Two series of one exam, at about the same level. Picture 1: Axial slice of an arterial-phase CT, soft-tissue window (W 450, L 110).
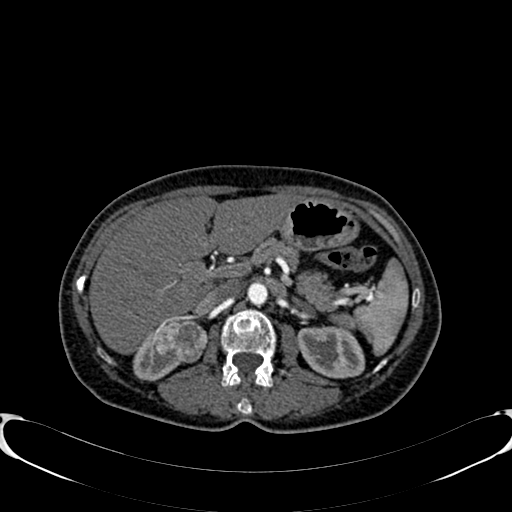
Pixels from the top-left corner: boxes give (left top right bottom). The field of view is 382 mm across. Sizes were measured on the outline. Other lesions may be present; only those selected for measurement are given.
Measured lesion:
- Right renal mass: 36 mm in long axis, about 100 HU; box (154 320 201 359)
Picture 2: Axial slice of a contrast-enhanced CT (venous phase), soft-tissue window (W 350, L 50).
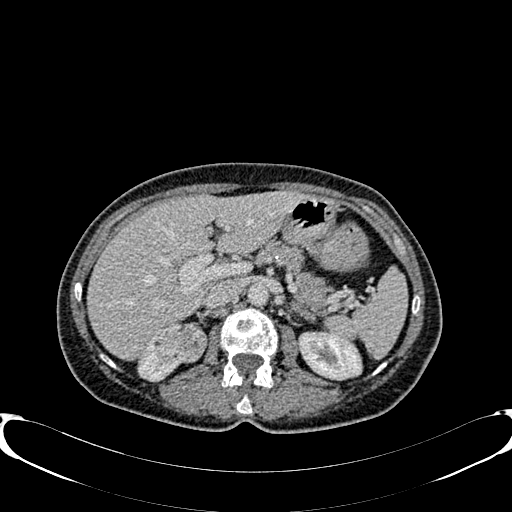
- Right renal mass: 38 mm in long axis, about 90 HU; box (157 325 206 361)
Mean attenuation of the right renal mass: 100 HU on picture 1 (arterial phase) and 90 HU on picture 2 (venous phase).
Pathology of the right renal mass: clear cell renal cell carcinoma.